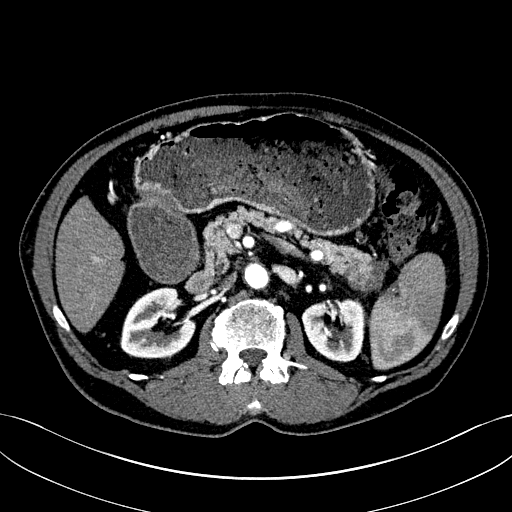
Arterial-phase CT, axial slice, soft-tissue window (W 300, L 70).
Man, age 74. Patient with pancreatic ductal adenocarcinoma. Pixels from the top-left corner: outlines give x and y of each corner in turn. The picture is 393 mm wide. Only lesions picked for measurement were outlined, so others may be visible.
- Tumor in the tail of the pancreas: 39 × 24 mm; <outline>375 254 387 255 390 262 390 273 376 292 364 292 348 288 349 278 365 258</outline>